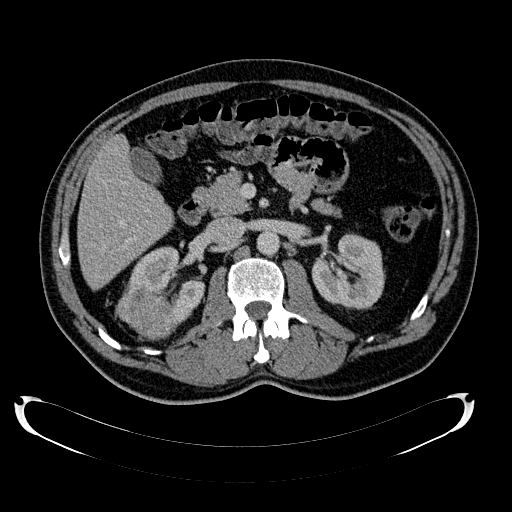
Picture 1: Contrast-enhanced CT (venous phase), axial slice, soft-tissue window, mean of 3 thin slices.
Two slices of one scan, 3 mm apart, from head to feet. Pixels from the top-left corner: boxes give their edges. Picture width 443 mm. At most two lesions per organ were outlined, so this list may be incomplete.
FINDINGS: Right renal mass: 5.4 × 3.8 cm; box (left=117, top=291, right=172, bottom=339).
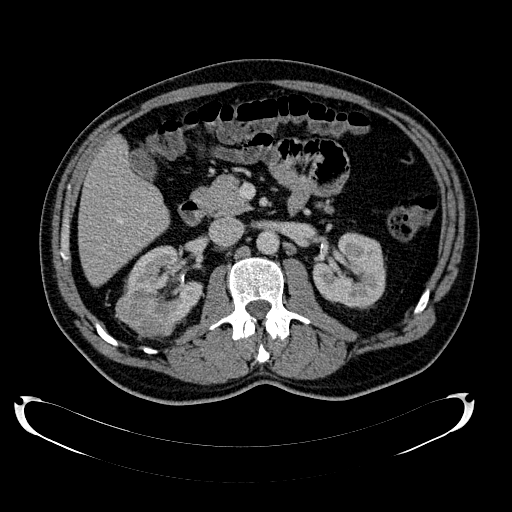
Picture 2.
FINDINGS: A right renal mass is seen (5.4 × 3.5 cm); box (left=115, top=292, right=172, bottom=336).
IMPRESSION: Tissue diagnosis of the right renal mass: clear cell renal cell carcinoma.